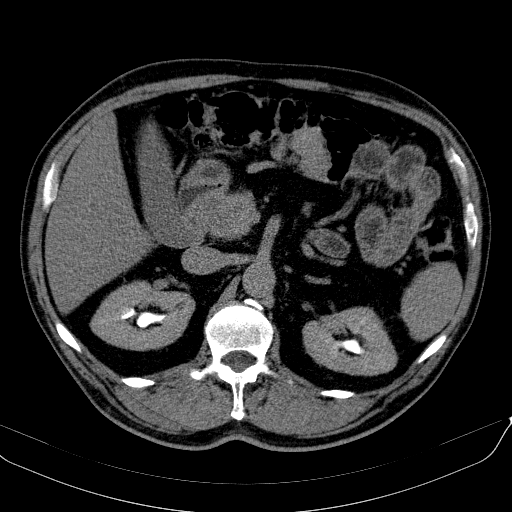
Picture 1: Axial slice of a CT, soft-tissue window (W 300, L 70).
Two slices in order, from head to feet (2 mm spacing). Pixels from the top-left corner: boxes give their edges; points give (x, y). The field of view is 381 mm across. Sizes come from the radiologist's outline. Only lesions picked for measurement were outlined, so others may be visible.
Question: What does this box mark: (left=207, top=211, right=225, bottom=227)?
Answer: Edge of the pancreatic head mass, 1.5 cm in long axis.
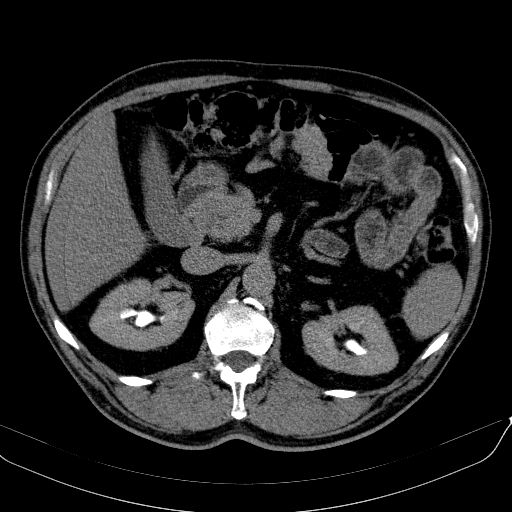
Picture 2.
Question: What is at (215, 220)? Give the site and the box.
Answer: Pancreatic head mass, 1.8 cm in long axis, about 40 HU; box (left=204, top=210, right=225, bottom=229).
The pancreatic head mass proved to be pancreatic ductal adenocarcinoma.